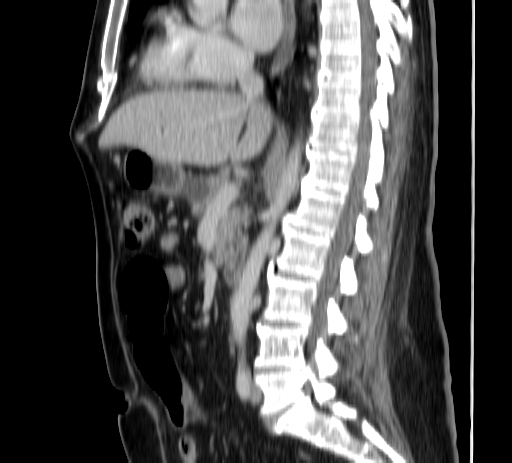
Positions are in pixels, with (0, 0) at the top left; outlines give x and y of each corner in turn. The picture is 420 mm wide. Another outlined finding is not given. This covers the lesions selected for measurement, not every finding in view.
[{"finding": "mass in the pancreas", "details": "26 × 22 mm, averaging 10 HU", "outline": "<outline>195 174 206 174 204 180 207 187 212 190 202 200 192 202 183 194 185 190 183 186 187 181 188 177</outline>"}]
Sagittal reformat of a contrast-enhanced CT, soft-tissue window (W 350, L 50).